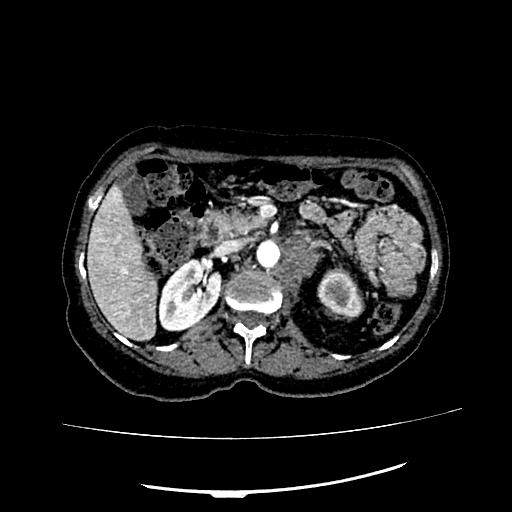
Picture 1: Axial slice of a contrast-enhanced CT, soft-tissue window (W 300, L 70).
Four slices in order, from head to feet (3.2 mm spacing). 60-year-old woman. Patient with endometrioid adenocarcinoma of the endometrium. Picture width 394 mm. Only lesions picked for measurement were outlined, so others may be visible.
FINDINGS: Outer part of the retroperitoneal mass: 4.1 × 2.7 cm.
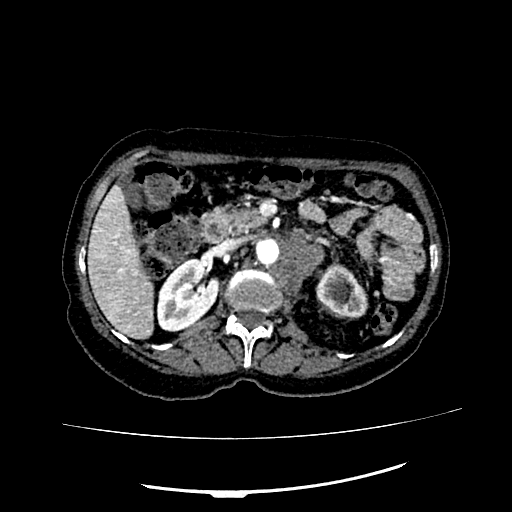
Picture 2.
FINDINGS: The outer part of the retroperitoneal mass is seen (5.2 cm in long axis).
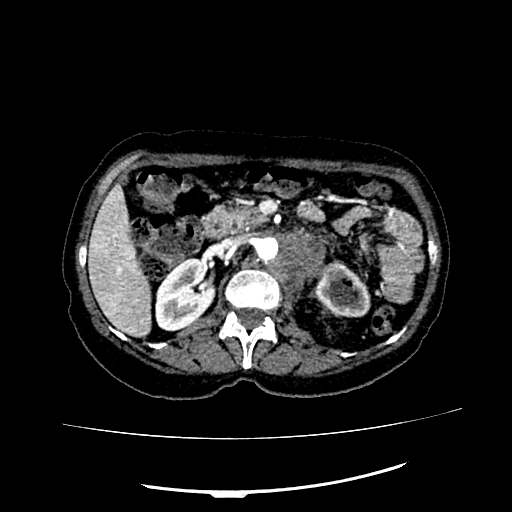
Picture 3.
FINDINGS: The edge of the retroperitoneal mass is seen (4.9 × 4.2 cm).
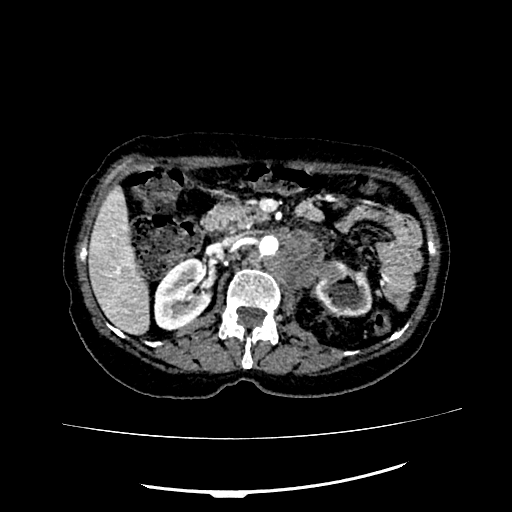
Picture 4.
FINDINGS: The picture shows a retroperitoneal mass, 5.2 × 4.6 cm, mean 50 HU.